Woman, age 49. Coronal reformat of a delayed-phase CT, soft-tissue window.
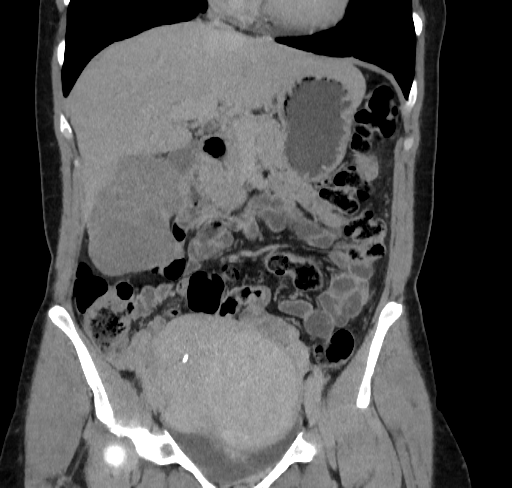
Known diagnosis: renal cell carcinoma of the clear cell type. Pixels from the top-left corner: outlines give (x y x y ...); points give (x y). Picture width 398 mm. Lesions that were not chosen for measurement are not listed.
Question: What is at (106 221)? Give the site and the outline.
Answer: Right renal mass, 10.1 cm in long axis; outline (135 151 148 153 164 162 183 179 180 203 169 218 168 225 174 252 151 268 116 275 104 274 92 262 86 215 115 158).